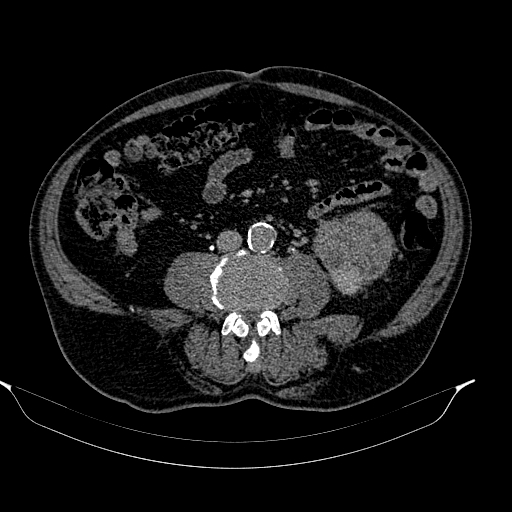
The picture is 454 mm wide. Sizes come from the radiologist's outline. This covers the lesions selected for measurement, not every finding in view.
FINDINGS: Mass in the left kidney: 73 mm in long axis.
IMPRESSION: The mass in the left kidney proved to be clear cell RCC.
Axial slice of a contrast-enhanced CT, soft-tissue window.